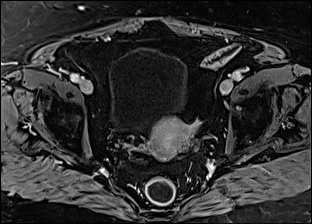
Picture 1: Post-contrast fat-suppressed T1-weighted MRI, axial slice.
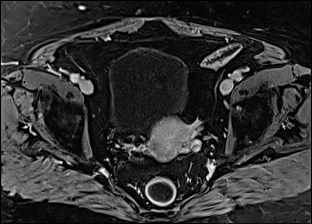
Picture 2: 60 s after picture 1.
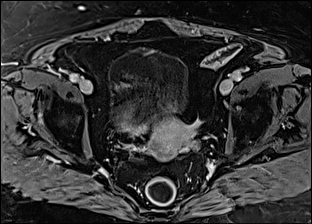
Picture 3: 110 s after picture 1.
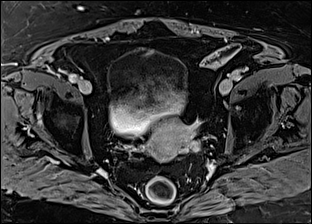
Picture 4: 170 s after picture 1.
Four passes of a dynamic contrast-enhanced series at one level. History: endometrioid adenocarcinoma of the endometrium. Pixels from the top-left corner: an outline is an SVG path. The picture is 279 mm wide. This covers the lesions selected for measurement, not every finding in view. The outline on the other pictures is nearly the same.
FINDINGS: The picture shows the tumor-bearing uterus, 40 mm in long axis; outline M168 119H177L182 121L186 127V142L178 155L169 159H159L152 154L150 149V135L156 125L161 121Z.